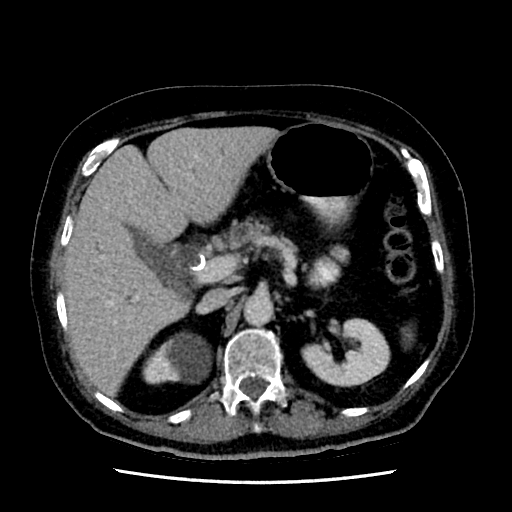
Picture 1: Contrast-enhanced CT, axial slice, soft-tissue window (W 300, L 70).
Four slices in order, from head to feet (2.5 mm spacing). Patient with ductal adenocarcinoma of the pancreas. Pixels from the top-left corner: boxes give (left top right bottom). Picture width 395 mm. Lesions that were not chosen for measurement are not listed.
FINDINGS: The outer part of the outlined region along the pancreatic duct is seen; box (229 224 250 239).
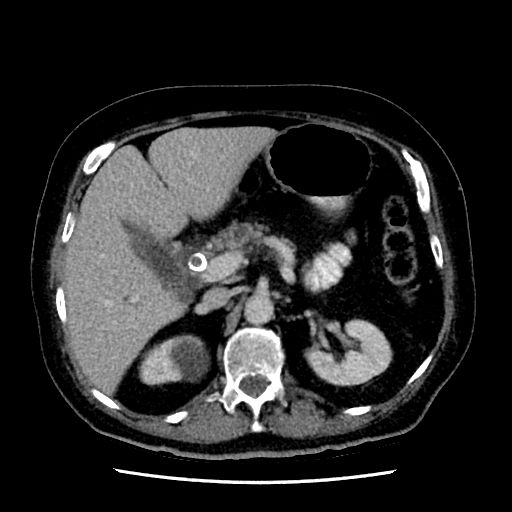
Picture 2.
FINDINGS: The picture shows the outer part of the outlined region along the pancreatic duct, box (225 226 247 240).
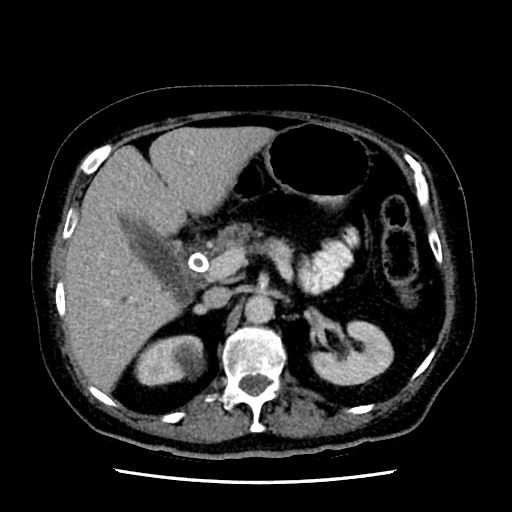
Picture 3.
FINDINGS: Outer part of the outlined region along the pancreatic duct: box (223 228 242 241).
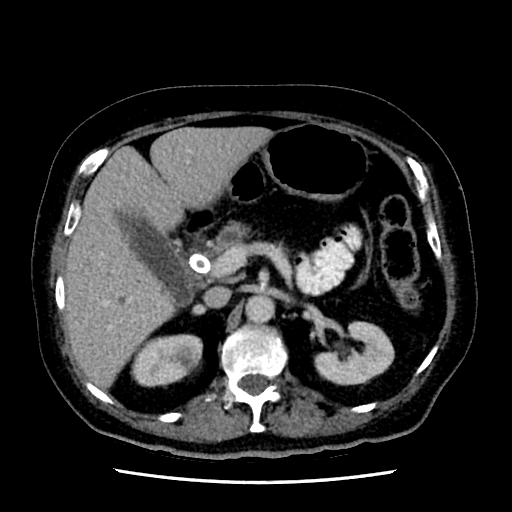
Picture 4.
FINDINGS: Edge of the outlined region along the pancreatic duct: box (219 229 238 243).